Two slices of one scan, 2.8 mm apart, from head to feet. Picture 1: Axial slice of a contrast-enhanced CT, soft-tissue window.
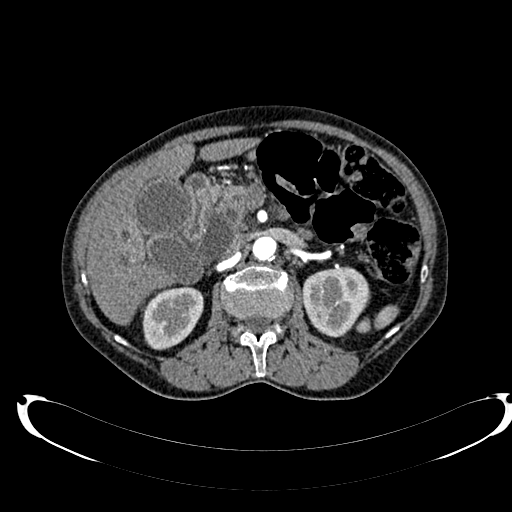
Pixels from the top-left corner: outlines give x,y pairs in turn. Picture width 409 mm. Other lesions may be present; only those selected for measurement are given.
FINDINGS: The picture shows the outer part of the tumor in the head of the pancreas, 19 × 17 mm; outline (230,187,240,187,245,194,246,200,241,207,234,207,225,200,225,192).
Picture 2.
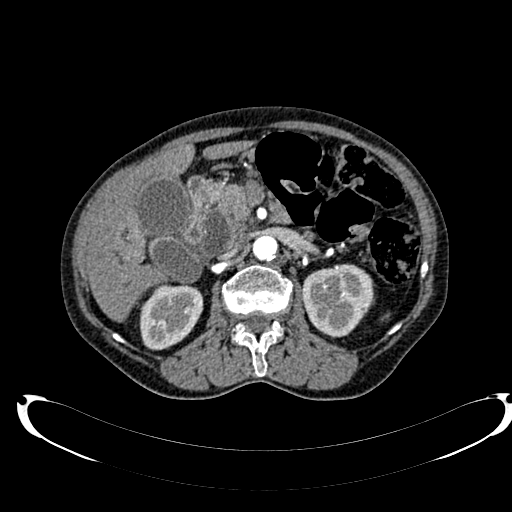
FINDINGS: The picture shows a tumor in the head of the pancreas, 26 × 19 mm; outline (229,185,237,186,243,192,247,208,246,212,241,215,235,215,228,212,224,206,223,190,224,187).
IMPRESSION: Pathology of the tumor in the head of the pancreas: pancreatic ductal adenocarcinoma.